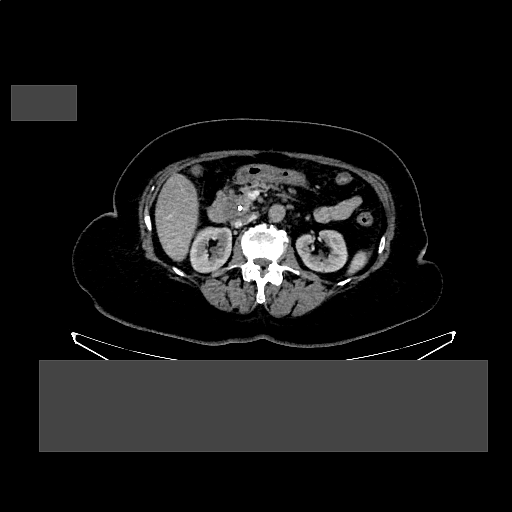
Picture 1: Contrast-enhanced CT, axial slice, soft-tissue window (W 300, L 70), mean of 3 thin slices.
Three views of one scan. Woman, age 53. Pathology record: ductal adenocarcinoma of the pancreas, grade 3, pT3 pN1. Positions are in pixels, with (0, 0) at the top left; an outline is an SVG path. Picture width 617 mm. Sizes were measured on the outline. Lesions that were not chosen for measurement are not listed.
[{"finding": "pancreatic head mass", "details": "35 × 26 mm, about 60 HU", "outline": "M236 194L238 197L235 214L229 219H222L217 212L218 200L222 197Z"}]
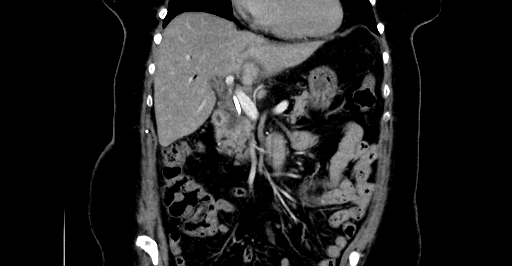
Picture 2: Coronal reformat of a contrast-enhanced CT, soft-tissue window (W 300, L 70).
[{"finding": "pancreatic head mass", "details": "32 mm in long axis, mean 45 HU", "outline": "M234 115L242 116L241 122L237 126L238 130L230 133H222L221 130L218 128L222 127L221 124L225 117Z"}]
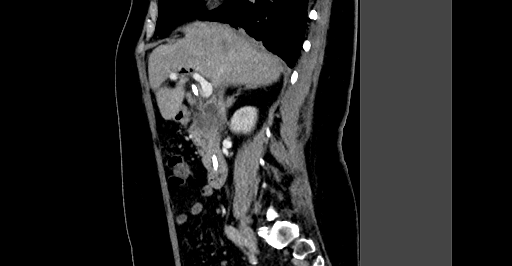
Picture 3: Sagittal reformat of a contrast-enhanced CT, soft-tissue window (W 300, L 70).
[{"finding": "pancreatic head mass", "details": "36 mm in long axis, about 45 HU", "outline": "M193 115L214 118L219 126L217 133L203 134L194 129L196 127L194 126Z"}]
Over the whole scan the pancreatic head mass measures 36 × 26 × 25 mm (long axis, short axis, height), about 12 mL.